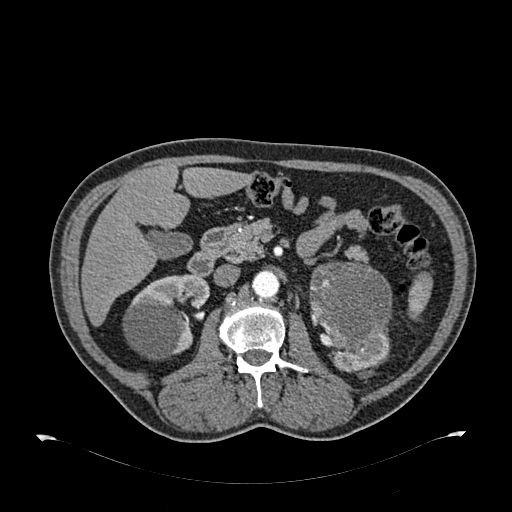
Picture 1: Axial slice of an arterial-phase CT, soft-tissue window (W 400, L 40).
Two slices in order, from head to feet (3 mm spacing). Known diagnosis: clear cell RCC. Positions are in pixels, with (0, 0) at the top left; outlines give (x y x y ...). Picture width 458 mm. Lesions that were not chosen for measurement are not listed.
Left renal mass: 83 × 72 mm, mean 25 HU; outline (332 262 361 264 373 268 384 276 390 289 391 306 387 322 380 335 351 348 334 345 332 336 316 318 310 300 312 273 315 268).
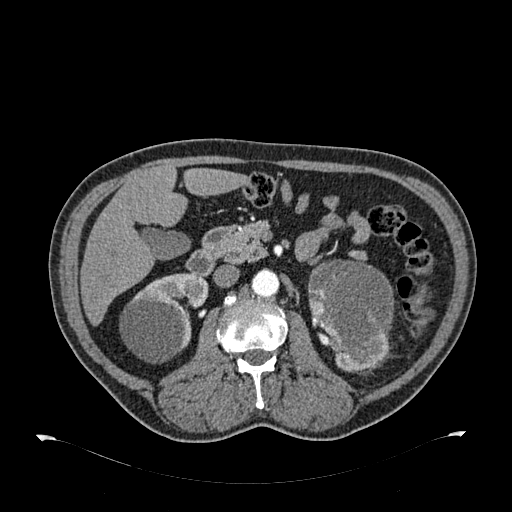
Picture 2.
Left renal mass: 85 × 74 mm, about 25 HU; outline (332 260 349 260 372 266 382 273 391 289 393 307 387 326 374 342 353 351 332 349 330 335 317 324 310 307 310 275 317 265).